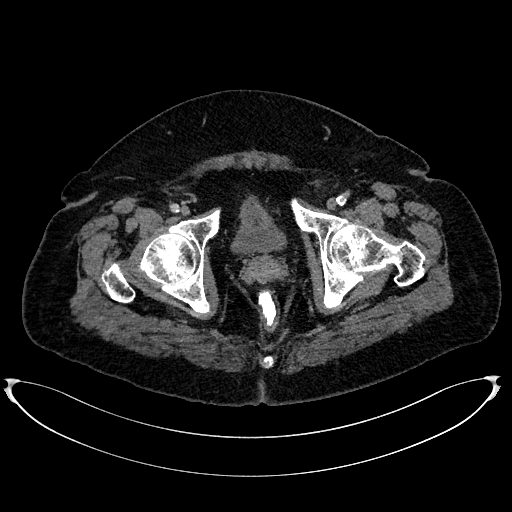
Picture 1: Venous-phase CT, axial slice, soft-tissue window (W 360, L 60).
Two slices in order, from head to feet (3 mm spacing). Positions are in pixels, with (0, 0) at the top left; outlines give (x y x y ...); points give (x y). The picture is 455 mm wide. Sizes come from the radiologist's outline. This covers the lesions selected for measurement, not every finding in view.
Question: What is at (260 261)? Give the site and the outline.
Answer: Tumor-bearing uterus, 38 mm in long axis, about 50 HU; outline (259 256 269 256 281 264 284 270 284 275 283 278 279 279 275 278 267 280 265 282 261 282 256 279 250 283 246 283 243 281 243 276 249 262 254 257).
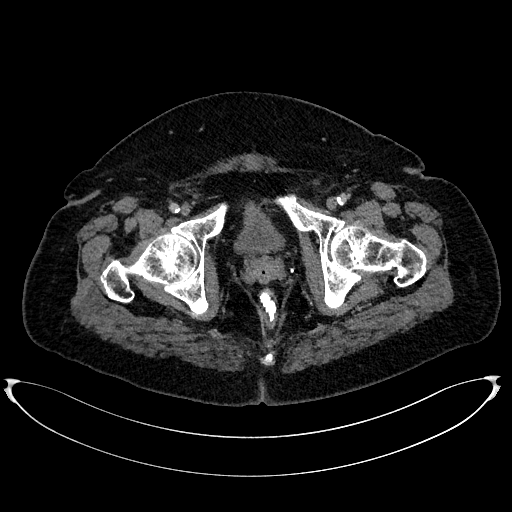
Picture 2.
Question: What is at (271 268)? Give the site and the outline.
Answer: Tumor-bearing uterus, 38 mm in long axis, averaging 45 HU; outline (259 257 267 257 282 264 285 269 285 275 283 278 273 278 265 283 257 280 249 283 243 277 245 269 249 262).
Tissue diagnosis of the tumor in the uterus: endometrioid adenocarcinoma of the endometrium.